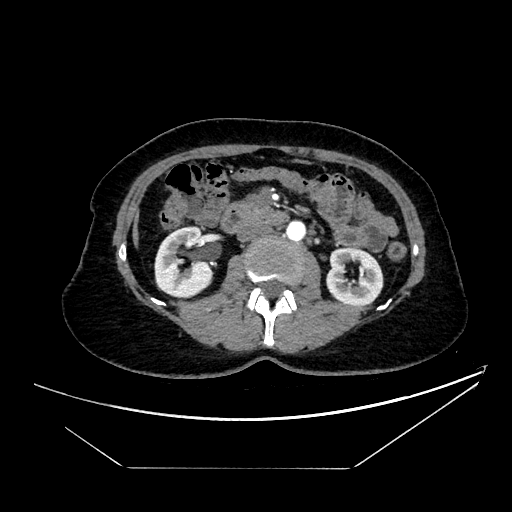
Arterial-phase CT, axial slice, soft-tissue window (W 350, L 50).
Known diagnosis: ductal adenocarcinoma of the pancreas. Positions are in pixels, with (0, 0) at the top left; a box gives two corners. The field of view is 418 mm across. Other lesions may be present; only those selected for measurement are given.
The edge of the mass in the head of the pancreas is seen (1.4 × 1.0 cm); box x1=246 y1=194 x2=261 y2=205.